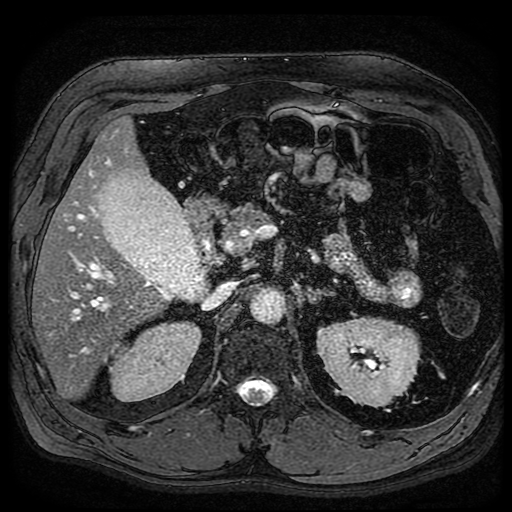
Picture 1: Fat-suppressed balanced steady-state MRI, axial slice.
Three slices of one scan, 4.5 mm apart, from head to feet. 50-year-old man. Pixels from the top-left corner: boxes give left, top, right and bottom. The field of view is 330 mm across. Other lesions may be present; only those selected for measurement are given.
[{"finding": "mass in the head of the pancreas", "details": "18 × 11 mm", "box": "<box>231 235 253 256</box>"}]
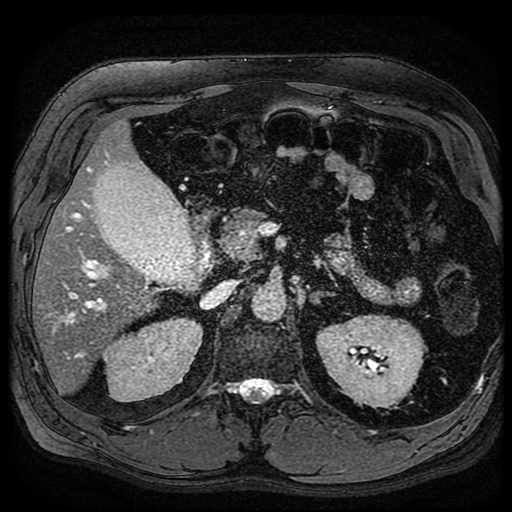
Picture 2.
[{"finding": "mass in the head of the pancreas", "details": "23 × 17 mm", "box": "<box>226 230 258 259</box>"}]
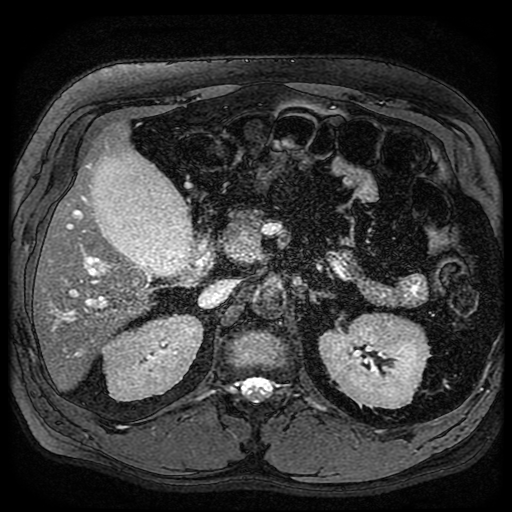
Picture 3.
[{"finding": "mass in the head of the pancreas", "details": "27 × 21 mm", "box": "<box>224 230 263 262</box>"}]
Tissue diagnosis of the mass in the head of the pancreas: ductal adenocarcinoma of the pancreas.